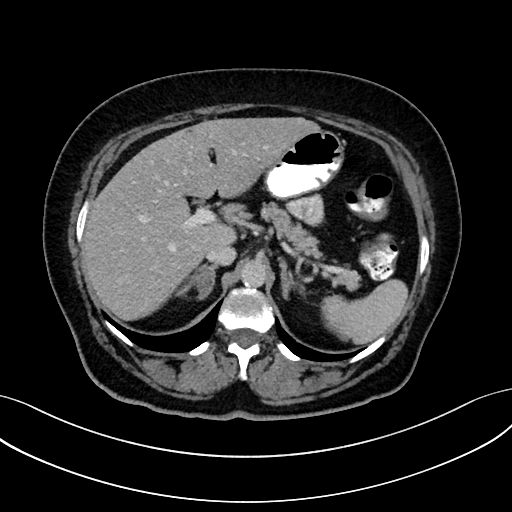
Axial slice of a venous-phase CT, soft-tissue window (W 360, L 60), mean of 3 thin slices.
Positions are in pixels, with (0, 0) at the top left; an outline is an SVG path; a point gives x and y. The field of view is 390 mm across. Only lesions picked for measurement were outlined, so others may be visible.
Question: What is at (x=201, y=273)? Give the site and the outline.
Answer: Right adrenal mass, 27 mm in long axis; outline M208 265L214 273V281L207 297L204 299H199L198 297L197 291L193 283V276L199 266Z.